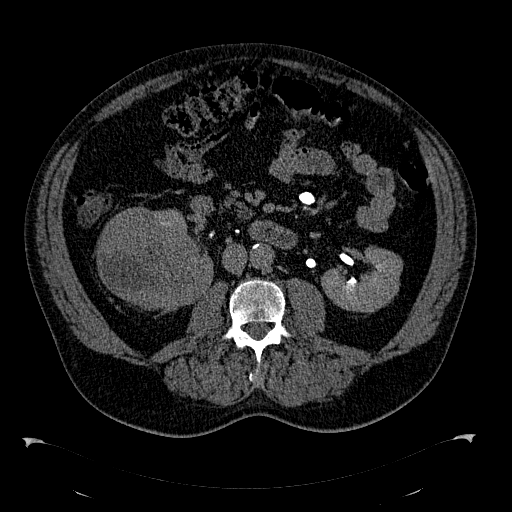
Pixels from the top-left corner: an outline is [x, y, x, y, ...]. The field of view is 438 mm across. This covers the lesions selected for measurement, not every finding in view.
- Tumor in the right kidney: 104 mm in long axis, about 45 HU; outline [131, 207, 145, 207, 155, 211, 174, 209, 181, 213, 189, 239, 205, 250, 213, 264, 212, 279, 203, 294, 187, 305, 167, 308, 140, 307, 113, 294, 98, 273, 96, 249, 102, 231, 114, 214]
Tissue diagnosis of the tumor in the right kidney: renal cell carcinoma of the clear cell type.
Contrast-enhanced CT (delayed phase), axial slice, soft-tissue window (W 450, L 110).